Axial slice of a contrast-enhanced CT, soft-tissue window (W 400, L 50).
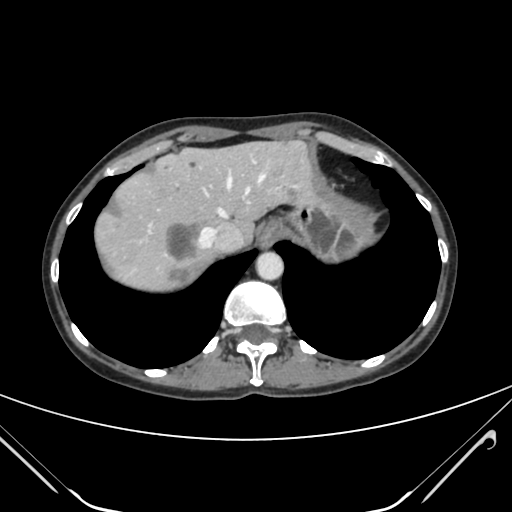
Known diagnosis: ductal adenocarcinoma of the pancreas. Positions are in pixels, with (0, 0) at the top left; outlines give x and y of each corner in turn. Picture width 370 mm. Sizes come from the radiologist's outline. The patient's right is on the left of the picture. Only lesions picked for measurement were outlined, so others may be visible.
Lesion in the liver: 1.6 × 1.1 cm; <outline>172 268 184 268 188 270 189 276 185 281 173 282 169 279 168 272</outline>. The picture shows a mass in the liver, 3.1 × 2.7 cm; <outline>176 222 197 223 201 229 197 239 196 251 193 257 188 260 177 260 171 257 166 250 165 232 169 225</outline>.